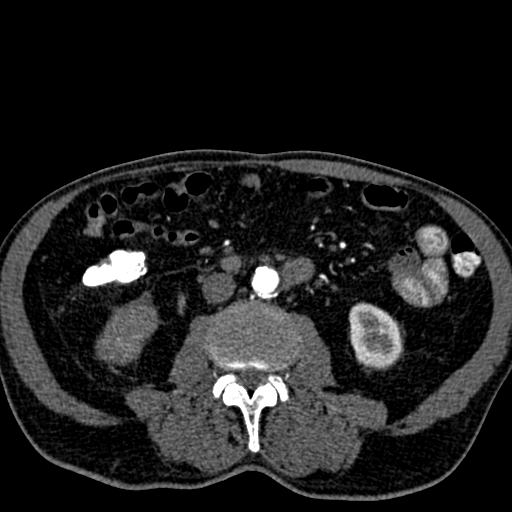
Axial slice of a contrast-enhanced CT (arterial phase), soft-tissue window (W 450, L 110).
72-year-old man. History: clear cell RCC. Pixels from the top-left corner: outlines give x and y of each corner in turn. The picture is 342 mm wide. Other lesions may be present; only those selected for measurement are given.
The edge of the outlined region in the right kidney is seen (5.5 × 3.0 cm); <outline>146 292 148 293 156 308 157 326 134 359 121 365 97 357 94 346 112 312</outline>. The picture shows a para-aortic lymph node, 2.3 × 1.7 cm, averaging 60 HU; <outline>297 257 305 257 312 260 314 266 314 272 312 277 308 280 299 283 292 283 288 282 284 278 282 273 282 268 285 262</outline>.